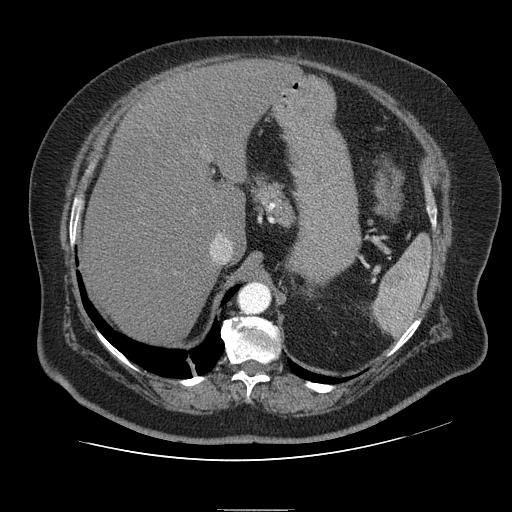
Picture 1: Contrast-enhanced CT, axial slice, soft-tissue window (W 400, L 40).
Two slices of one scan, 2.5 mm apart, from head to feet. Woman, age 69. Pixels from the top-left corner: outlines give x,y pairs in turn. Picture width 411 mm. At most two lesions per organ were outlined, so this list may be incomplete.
FINDINGS: The picture shows the edge of the mass in the left adrenal gland, 26 × 8 mm; outline (296,284,305,285,324,294,324,297,319,299,308,297,295,290,294,285).
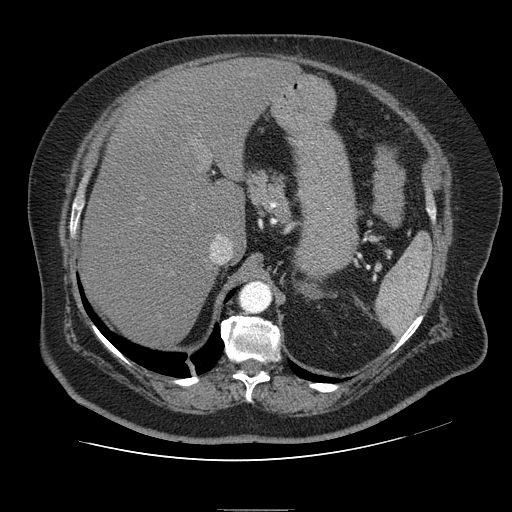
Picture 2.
FINDINGS: The picture shows a mass in the left adrenal gland, 38 × 14 mm; outline (296,279,304,279,317,284,324,290,336,291,337,297,315,299,307,298,295,292,292,288,292,283).